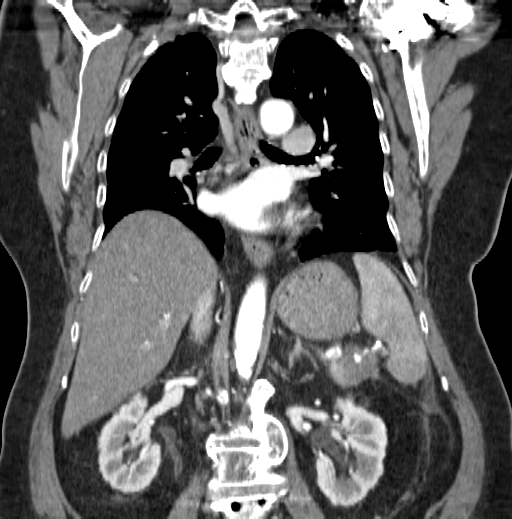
Contrast-enhanced CT, coronal reformat, soft-tissue window (W 400, L 40).
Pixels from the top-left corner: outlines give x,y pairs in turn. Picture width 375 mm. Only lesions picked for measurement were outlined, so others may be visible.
- Tumor in the tail of the pancreas: 32 mm in long axis, about 45 HU; outline (346,344,355,344,361,351,354,353,352,356,355,362,361,363,363,358,371,358,376,373,360,381,349,381,344,378,347,371,342,366,336,365,336,358,341,357)
Tissue diagnosis of the tumor in the tail of the pancreas: ductal adenocarcinoma of the pancreas.